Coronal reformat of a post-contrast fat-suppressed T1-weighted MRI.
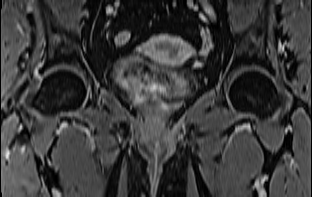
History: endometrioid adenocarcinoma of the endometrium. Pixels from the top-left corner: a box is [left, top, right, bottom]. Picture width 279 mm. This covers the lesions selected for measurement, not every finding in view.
- Uterus with the tumor inside it: 48 mm in long axis; box [141, 34, 194, 66]